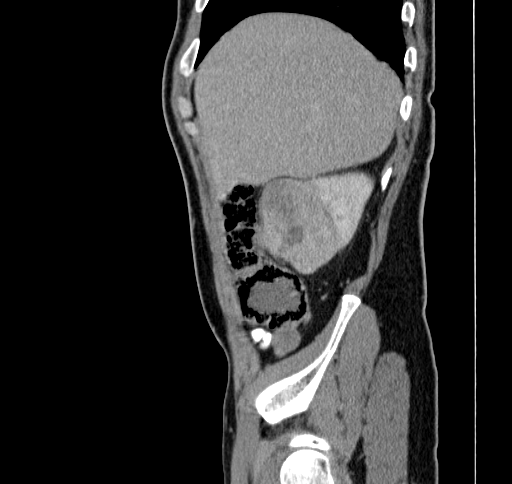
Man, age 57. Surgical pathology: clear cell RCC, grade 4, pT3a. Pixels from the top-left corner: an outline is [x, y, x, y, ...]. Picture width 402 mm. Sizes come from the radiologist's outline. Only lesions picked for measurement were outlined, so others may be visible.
FINDINGS:
1. Right renal mass: 6.3 × 5.7 cm; outline [290, 178, 314, 187, 316, 196, 323, 204, 328, 224, 305, 233, 300, 240, 304, 254, 279, 255, 258, 240, 264, 224, 261, 195, 271, 181].
2. The outlined region in the right kidney is seen; outline [317, 229, 330, 229, 334, 235, 333, 249, 324, 258, 311, 258, 305, 250, 302, 239, 306, 233].
Sagittal reformat of a contrast-enhanced CT (delayed phase), soft-tissue window (W 350, L 50).